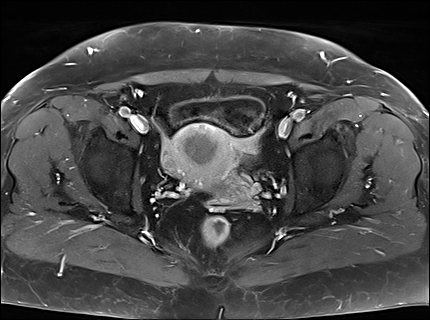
TECHNIQUE: Axial slice of a post-contrast fat-suppressed T1-weighted MRI.
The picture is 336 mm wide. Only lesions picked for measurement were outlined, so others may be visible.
FINDINGS: Uterus with the tumor inside it: 5.4 × 4.9 cm.
IMPRESSION: Pathology of the tumor in the uterus: endometrioid endometrial carcinoma.